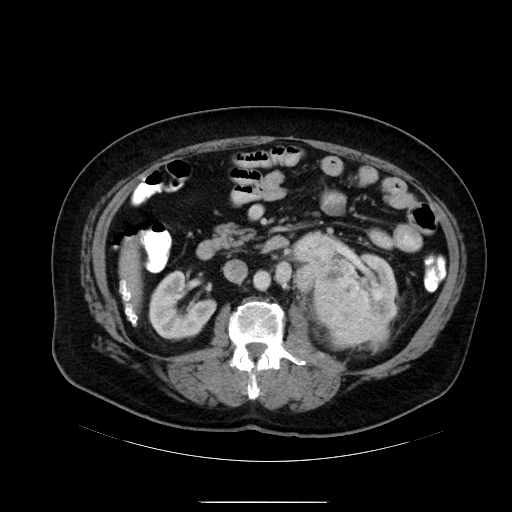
Axial slice of a contrast-enhanced CT, soft-tissue window.
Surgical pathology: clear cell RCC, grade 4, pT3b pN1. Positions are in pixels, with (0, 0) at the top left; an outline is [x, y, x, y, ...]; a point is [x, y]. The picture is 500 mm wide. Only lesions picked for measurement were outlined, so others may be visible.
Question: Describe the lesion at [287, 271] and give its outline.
Answer: Para-aortic lymph node, 23 × 16 mm; outline [284, 261, 289, 263, 291, 267, 291, 275, 288, 281, 281, 284, 275, 280, 275, 269, 277, 263].
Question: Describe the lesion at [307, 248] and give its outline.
Answer: Venous tumor thrombus, 64 mm in long axis; outline [312, 231, 324, 231, 333, 237, 337, 248, 331, 257, 326, 259, 328, 261, 315, 285, 308, 293, 304, 293, 296, 284, 294, 275, 296, 270, 314, 261, 291, 260, 285, 256, 285, 251, 297, 239].
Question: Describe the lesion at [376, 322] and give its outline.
Answer: Left renal mass, 97 × 75 mm; outline [341, 258, 347, 260, 361, 277, 379, 284, 389, 294, 396, 311, 389, 323, 389, 336, 386, 343, 373, 346, 361, 342, 340, 348, 329, 343, 326, 328, 316, 318, 313, 304, 316, 285, 329, 262].